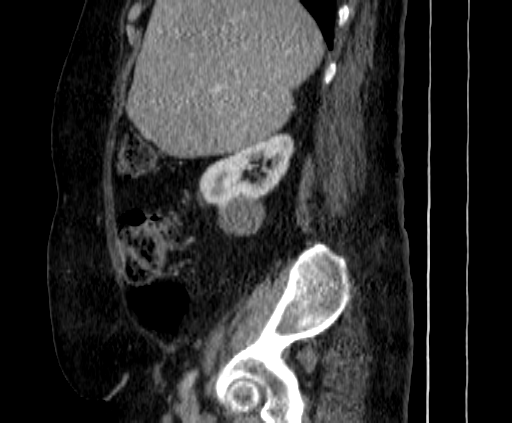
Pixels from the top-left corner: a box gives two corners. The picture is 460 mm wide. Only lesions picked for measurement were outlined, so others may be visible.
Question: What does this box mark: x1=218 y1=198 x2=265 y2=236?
Answer: Mass in the right kidney, 44 × 37 mm.
Sagittal reformat of a contrast-enhanced CT, soft-tissue window.